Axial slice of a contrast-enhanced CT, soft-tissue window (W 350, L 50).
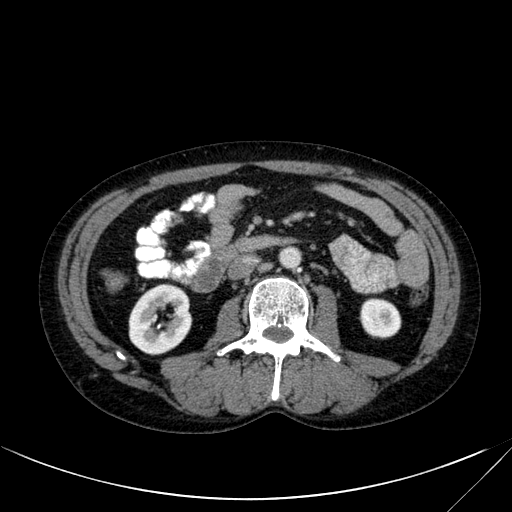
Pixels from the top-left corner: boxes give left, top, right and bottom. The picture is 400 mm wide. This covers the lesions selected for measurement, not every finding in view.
Measured lesion:
- Retroperitoneal lymph node: 8 mm in short axis; <box>256 262 273 272</box>